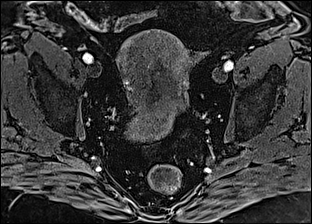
Picture 1: Post-contrast fat-suppressed T1-weighted MRI, axial slice.
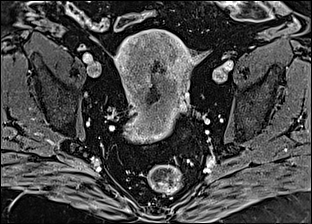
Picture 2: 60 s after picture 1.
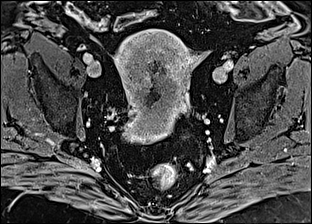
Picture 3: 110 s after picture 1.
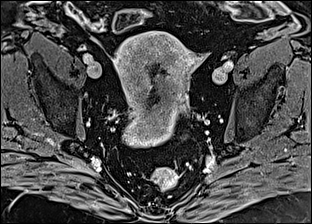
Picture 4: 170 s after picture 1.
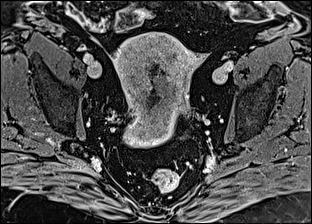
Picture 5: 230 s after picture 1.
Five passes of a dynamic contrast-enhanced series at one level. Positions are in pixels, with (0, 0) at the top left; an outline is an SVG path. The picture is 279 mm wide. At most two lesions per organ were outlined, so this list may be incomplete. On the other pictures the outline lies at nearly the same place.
- Uterus (wall and tumor together): 107 × 72 mm; outline M151 32H166L180 41L191 56L192 67L189 87L169 140L156 146L134 147L127 145L124 140V134L133 122L134 115L124 96L114 65V55L119 44L130 37Z
Compared with picture 1, the uterus (wall and tumor together) has a signal of 1.6× on picture 2, 1.6× on picture 3, 1.6× on picture 4 and 1.6× on picture 5.
Tissue diagnosis of the tumor in the uterus: endometrial carcinoma, endometrioid type.